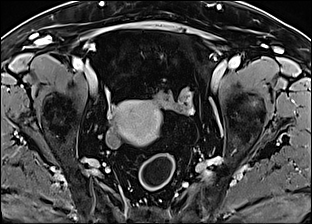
TECHNIQUE: Oblique axial slice of a post-contrast fat-suppressed T1-weighted MRI.
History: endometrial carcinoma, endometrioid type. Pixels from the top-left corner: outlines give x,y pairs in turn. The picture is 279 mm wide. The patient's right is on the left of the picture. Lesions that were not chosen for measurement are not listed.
FINDINGS: A tumor in the uterus is seen (26 × 22 mm); outline (144,105,149,109,148,117,141,128,133,129,123,121,122,111,126,107,134,108).